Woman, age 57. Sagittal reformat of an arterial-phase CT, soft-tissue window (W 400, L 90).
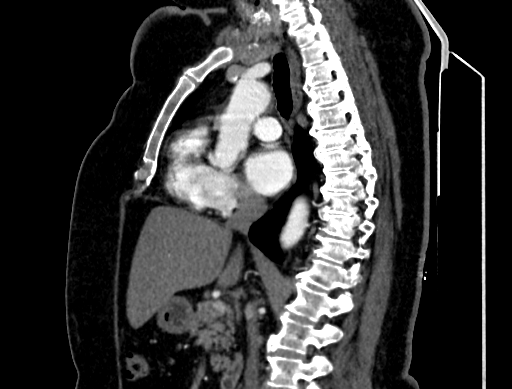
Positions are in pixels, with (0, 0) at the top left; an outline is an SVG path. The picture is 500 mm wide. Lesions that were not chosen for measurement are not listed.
[{"finding": "mass in the thyroid", "details": "65 mm in long axis", "outline": "M267 6H274L277 11L274 14L280 22L279 37L282 39L281 44L275 50L276 52L266 57V59L252 65H244L234 50L242 46L247 26L267 25L271 21L272 14Z"}]